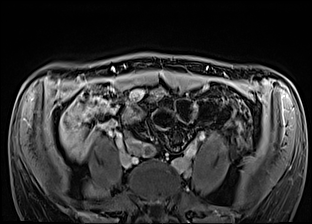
Oblique axial slice of a post-contrast fat-suppressed T1-weighted MRI.
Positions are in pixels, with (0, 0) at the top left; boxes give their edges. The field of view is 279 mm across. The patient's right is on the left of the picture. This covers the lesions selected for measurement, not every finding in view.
The edge of the uterus is seen (14 × 10 mm); box (left=150, top=87, right=165, bottom=98).